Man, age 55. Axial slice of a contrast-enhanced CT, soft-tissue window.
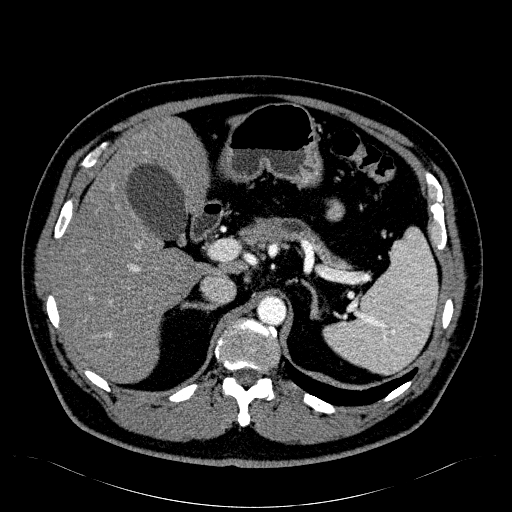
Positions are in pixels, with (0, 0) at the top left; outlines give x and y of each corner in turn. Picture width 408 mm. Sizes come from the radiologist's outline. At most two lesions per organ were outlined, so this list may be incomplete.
[{"finding": "mass in the body of the pancreas", "details": "4.3 × 2.2 cm", "outline": "<outline>294 217 306 225 308 231 301 238 285 238 270 244 258 236 256 220</outline>"}]
The mass in the body of the pancreas proved to be pancreatic ductal adenocarcinoma.